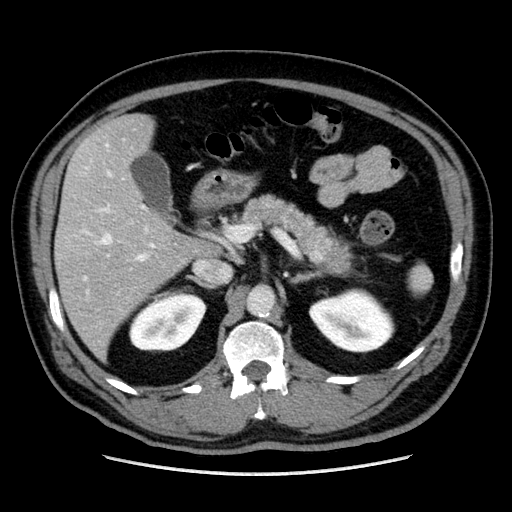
Axial slice of a CT, soft-tissue window (W 360, L 60).
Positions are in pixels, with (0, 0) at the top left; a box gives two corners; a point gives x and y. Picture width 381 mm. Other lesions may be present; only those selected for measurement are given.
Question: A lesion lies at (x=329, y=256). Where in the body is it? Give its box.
Answer: Pancreatic mass, 25 × 22 mm, about 80 HU; box x1=320 y1=246 x2=349 y2=274.